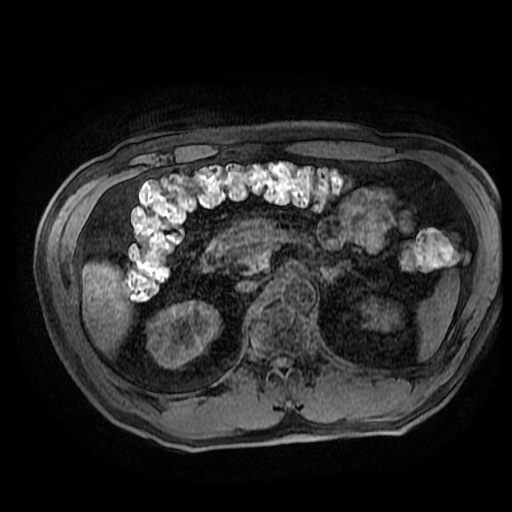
Picture 1: Axial slice of a fat-suppressed T1-weighted MRI.
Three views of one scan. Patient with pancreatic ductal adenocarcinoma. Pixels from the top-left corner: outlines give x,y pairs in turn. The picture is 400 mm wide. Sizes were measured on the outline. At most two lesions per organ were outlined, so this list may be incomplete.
[{"finding": "tumor in the head of the pancreas", "details": "44 mm in long axis", "outline": "(245,218,266,218,272,221,276,229,272,246,264,253,253,256,243,256,230,251,222,245,221,239,230,224)"}]
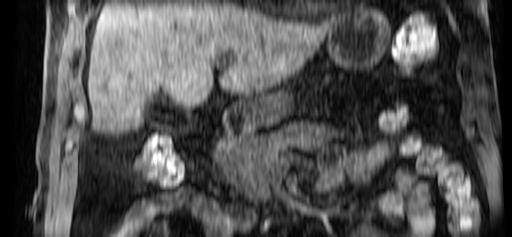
Picture 2: Fat-suppressed T1-weighted MRI, coronal reformat.
[{"finding": "tumor in the head of the pancreas", "details": "44 × 40 mm", "outline": "(247,144,266,144,265,148,275,161,265,170,261,181,263,188,258,194,244,194,237,191,228,181,221,176,224,167,221,161,227,155)"}]
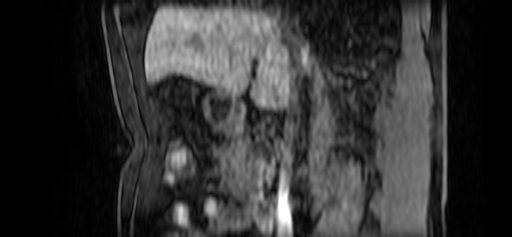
Picture 3: Fat-suppressed T1-weighted MRI, sagittal reformat.
[{"finding": "tumor in the head of the pancreas", "details": "41 × 30 mm", "outline": "(234,144,242,144,251,150,253,154,256,156,256,165,251,170,252,174,247,184,250,190,244,194,230,193,221,179,222,175,219,171,218,158,221,155,225,154)"}]
Whole tumor in the head of the pancreas: 44 × 31 mm across and 40 mm from top to bottom; volume about 23 mL.